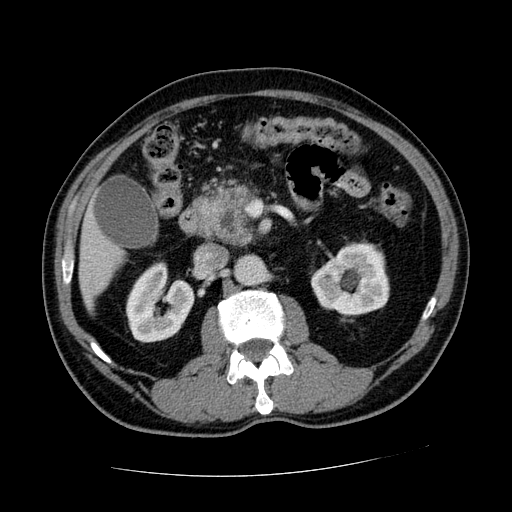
Picture 1: CT, axial slice, soft-tissue window (W 360, L 60).
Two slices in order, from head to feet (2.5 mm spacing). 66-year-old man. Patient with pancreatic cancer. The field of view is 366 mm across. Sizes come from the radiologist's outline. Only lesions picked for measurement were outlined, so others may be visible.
FINDINGS: Outlined region in the pancreas: 4.2 cm in long axis, averaging 65 HU.
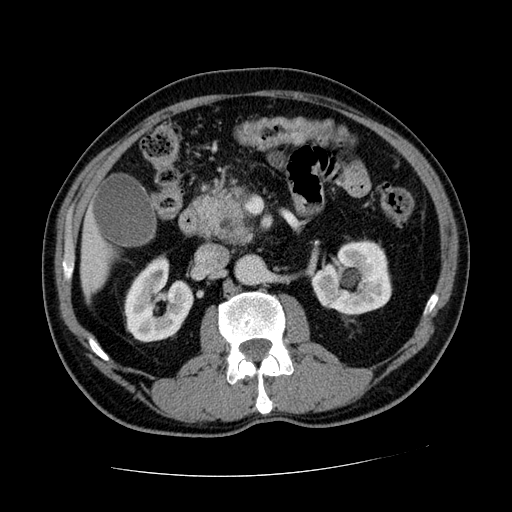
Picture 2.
FINDINGS: Outlined region in the pancreas: 4.2 cm in long axis, averaging 75 HU.